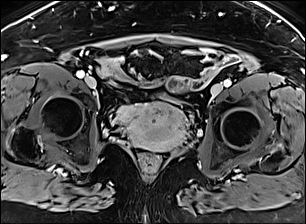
TECHNIQUE: Axial slice of a post-contrast fat-suppressed T1-weighted MRI.
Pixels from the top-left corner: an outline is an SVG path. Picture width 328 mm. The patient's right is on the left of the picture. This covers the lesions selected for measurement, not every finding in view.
FINDINGS: The picture shows the edge of the uterine tumor, 2.9 × 2.8 cm; outline M152 104H160L164 105L168 108L169 112L168 121L165 126L160 128H153L147 125L144 120V114L146 108Z.